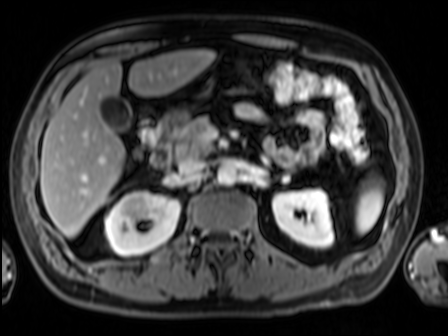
TECHNIQUE: Post-contrast fat-suppressed T1-weighted MRI, axial slice.
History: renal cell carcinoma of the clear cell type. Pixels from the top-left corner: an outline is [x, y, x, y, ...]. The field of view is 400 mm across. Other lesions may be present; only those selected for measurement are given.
FINDINGS: The picture shows the outer part of the right renal mass, 34 × 25 mm; outline [144, 192, 152, 196, 153, 209, 148, 216, 132, 220, 127, 220, 119, 216, 117, 207, 124, 196, 131, 193].